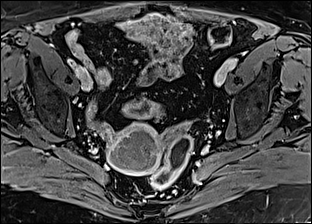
Picture 1: Axial slice of a post-contrast fat-suppressed T1-weighted MRI. 279 mm wide.
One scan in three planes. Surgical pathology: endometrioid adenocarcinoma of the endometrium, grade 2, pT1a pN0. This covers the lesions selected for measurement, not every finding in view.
- Tumor in the uterus: 4.5 × 3.7 cm
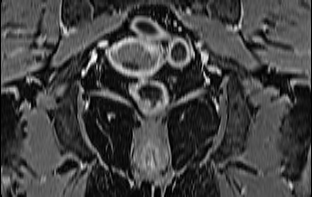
Picture 2: Coronal reformat of a post-contrast fat-suppressed T1-weighted MRI. 279 mm wide.
- Tumor in the uterus: 4.3 × 2.6 cm
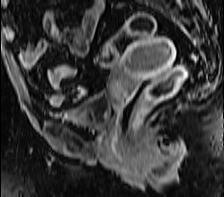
Picture 3: Sagittal reformat of a post-contrast fat-suppressed T1-weighted MRI. 200 mm wide.
- Tumor in the uterus: 5.1 × 2.7 cm
Whole tumor in the uterus: 4.5 × 3.7 × 2.8 cm (long axis, short axis, height); volume about 23 mL.